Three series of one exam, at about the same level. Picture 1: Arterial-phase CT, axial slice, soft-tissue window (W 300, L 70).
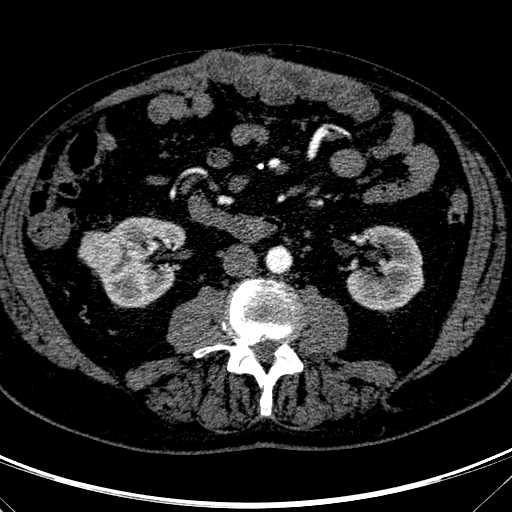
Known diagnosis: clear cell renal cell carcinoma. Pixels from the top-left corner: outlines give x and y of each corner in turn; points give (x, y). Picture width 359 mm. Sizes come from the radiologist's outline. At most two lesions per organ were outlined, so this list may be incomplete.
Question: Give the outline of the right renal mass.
Answer: <outline>99 231 112 236 117 240 121 249 121 257 115 267 110 269 97 269 85 264 79 257 78 253 80 243 86 232</outline>, 31 mm in long axis, about 110 HU.
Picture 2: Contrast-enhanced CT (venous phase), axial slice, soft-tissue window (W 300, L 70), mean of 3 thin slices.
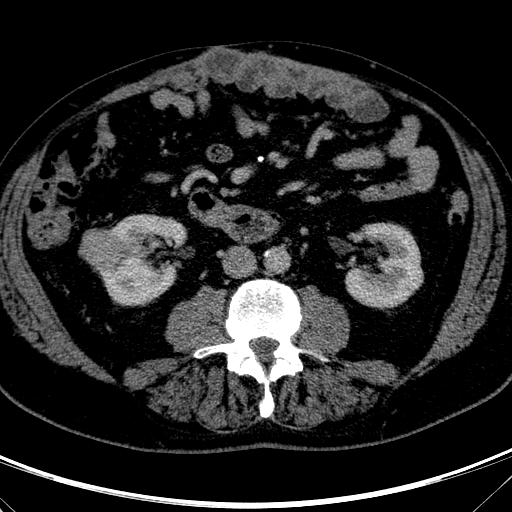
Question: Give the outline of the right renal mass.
Answer: <outline>90 228 98 228 114 234 122 240 125 249 124 256 115 269 109 271 98 269 80 257 78 247 86 230</outline>, 34 × 29 mm, mean 70 HU.
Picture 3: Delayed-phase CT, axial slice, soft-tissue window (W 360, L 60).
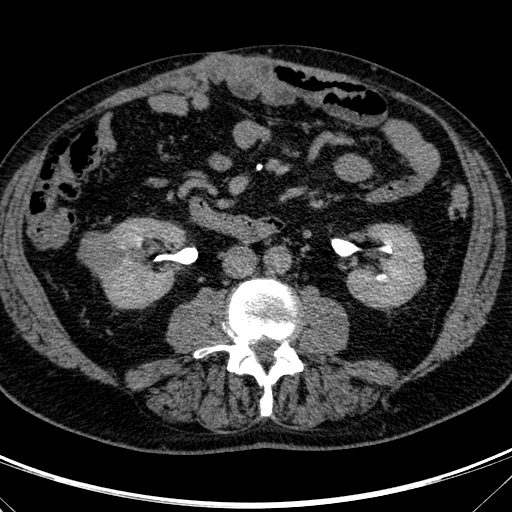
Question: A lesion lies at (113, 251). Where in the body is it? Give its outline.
Answer: Right renal mass, 35 × 28 mm, averaging 50 HU; <outline>97 231 121 240 127 251 123 266 110 274 101 274 79 259 78 248 86 232</outline>.
The right renal mass measures 110 HU on picture 1 (arterial phase), 70 HU on picture 2 (venous phase) and 50 HU on picture 3 (delayed phase).